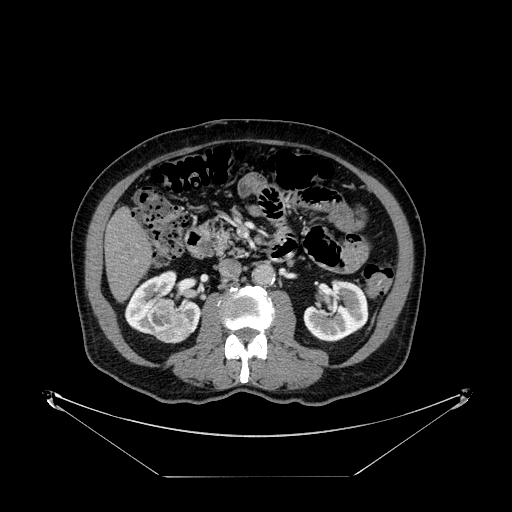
Contrast-enhanced CT, axial slice, soft-tissue window (W 350, L 50), mean of 5 thin slices.
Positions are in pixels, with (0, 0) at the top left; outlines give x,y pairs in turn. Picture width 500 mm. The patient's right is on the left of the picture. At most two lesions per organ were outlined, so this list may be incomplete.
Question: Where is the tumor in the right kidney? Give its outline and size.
Answer: Outline (163,299,171,299,174,308,184,314,189,323,190,329,188,335,179,341,167,342,160,340,155,335,154,326,149,321,148,314,151,307), 45 × 33 mm.
Tissue diagnosis of the tumor in the right kidney: clear cell RCC.